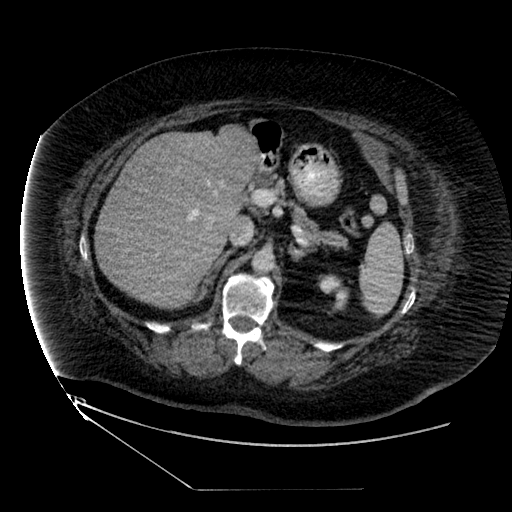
Contrast-enhanced CT, axial slice, soft-tissue window (W 400, L 90).
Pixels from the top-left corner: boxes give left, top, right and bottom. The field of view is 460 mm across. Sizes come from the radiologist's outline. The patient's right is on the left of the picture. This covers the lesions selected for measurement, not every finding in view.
- Right adrenal lesion: 1.1 cm in long axis; <box>203 281 212 292</box>